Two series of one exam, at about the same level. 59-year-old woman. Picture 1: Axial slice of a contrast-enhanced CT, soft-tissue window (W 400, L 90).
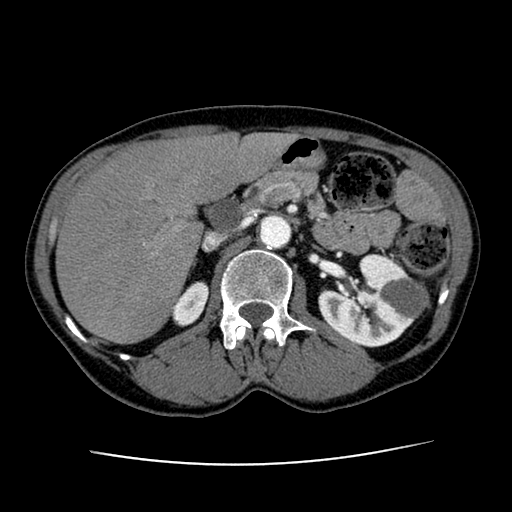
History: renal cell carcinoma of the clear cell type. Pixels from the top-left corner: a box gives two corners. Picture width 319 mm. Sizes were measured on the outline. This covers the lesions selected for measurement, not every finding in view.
A mass in the left kidney is seen (3.1 × 2.5 cm, about 45 HU); box x1=380 y1=278 x2=428 y2=318.
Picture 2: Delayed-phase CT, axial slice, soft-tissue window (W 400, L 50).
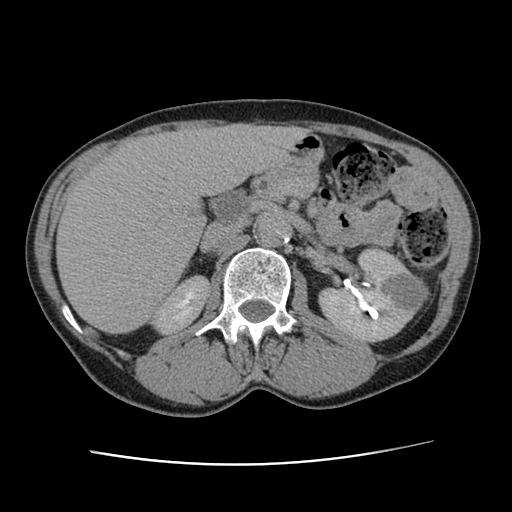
Mass in the left kidney: 3.1 cm in long axis, mean 45 HU; box x1=379 y1=271 x2=428 y2=312.
Mean attenuation of the mass in the left kidney: 45 HU on picture 1 and 45 HU on picture 2 (delayed phase).